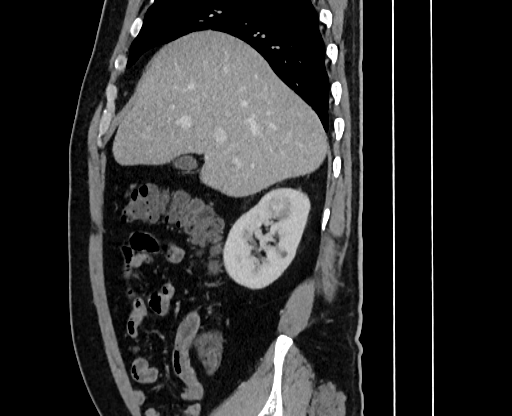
Contrast-enhanced CT (venous phase), sagittal reformat, soft-tissue window.
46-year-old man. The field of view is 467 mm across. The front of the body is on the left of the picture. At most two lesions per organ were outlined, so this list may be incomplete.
- Tumor in the right kidney: 27 mm in long axis
Pathology of the tumor in the right kidney: clear cell renal cell carcinoma.